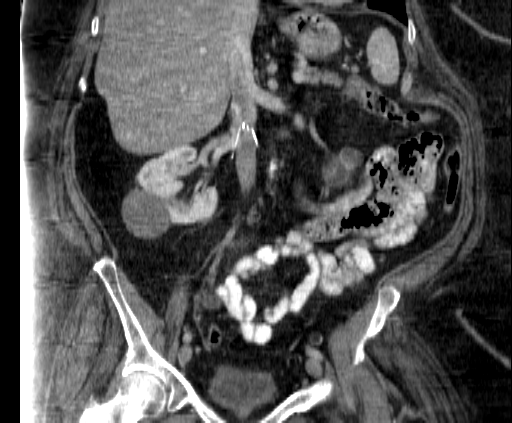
Contrast-enhanced CT, coronal reformat, soft-tissue window (W 400, L 90).
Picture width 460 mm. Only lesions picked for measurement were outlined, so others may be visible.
The picture shows a mass in the right kidney, 50 mm in long axis, mean 65 HU. Mass in the left kidney: 41 × 28 mm, averaging 40 HU.
Pathology of the mass in the left kidney: clear cell renal cell carcinoma.